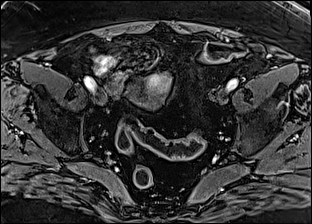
Picture 1: Axial slice of a fat-suppressed T1-weighted MRI.
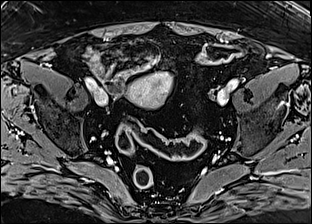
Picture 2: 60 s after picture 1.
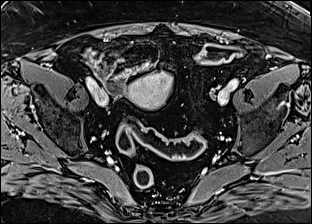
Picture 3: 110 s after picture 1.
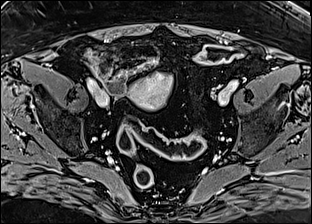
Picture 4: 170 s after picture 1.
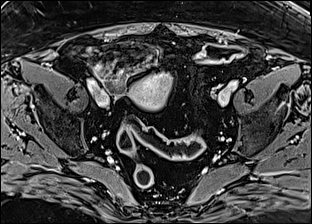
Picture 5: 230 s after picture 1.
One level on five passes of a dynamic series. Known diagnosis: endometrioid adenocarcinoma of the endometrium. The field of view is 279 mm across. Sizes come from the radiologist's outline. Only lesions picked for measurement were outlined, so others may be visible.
- Uterus: 43 × 32 mm
Compared with picture 1, the uterus has a signal of 1.7× on picture 2, 1.7× on picture 3, 1.6× on picture 4 and 1.8× on picture 5.